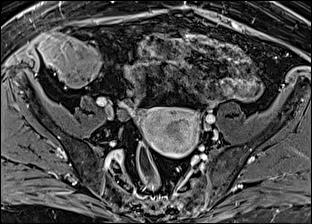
Picture 1: Axial slice of a post-contrast fat-suppressed T1-weighted MRI.
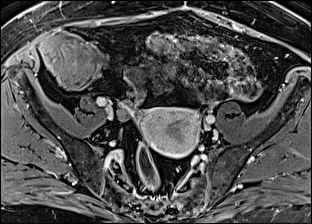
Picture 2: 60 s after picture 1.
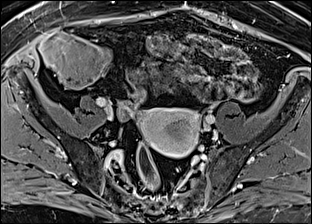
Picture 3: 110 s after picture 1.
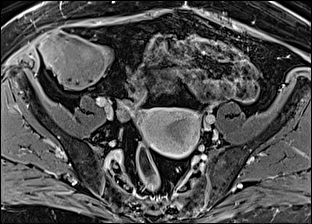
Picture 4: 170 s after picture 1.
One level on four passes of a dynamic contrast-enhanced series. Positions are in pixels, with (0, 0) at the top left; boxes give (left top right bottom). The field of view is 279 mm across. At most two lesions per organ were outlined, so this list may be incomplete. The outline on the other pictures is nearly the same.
FINDINGS: Uterus (wall and tumor together): 5.4 × 4.5 cm; box (141 108 200 155).